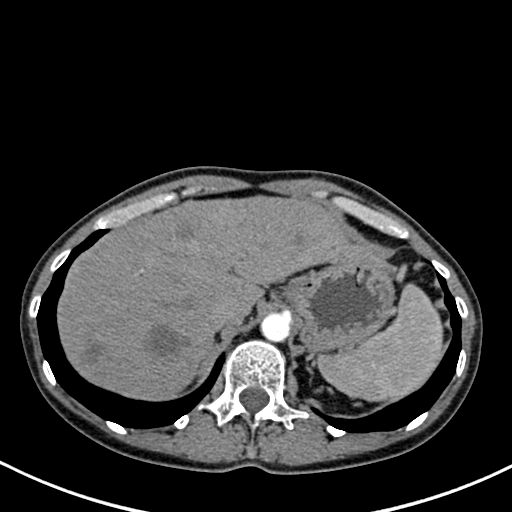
Picture 1: Axial slice of a contrast-enhanced CT, soft-tissue window (W 350, L 50).
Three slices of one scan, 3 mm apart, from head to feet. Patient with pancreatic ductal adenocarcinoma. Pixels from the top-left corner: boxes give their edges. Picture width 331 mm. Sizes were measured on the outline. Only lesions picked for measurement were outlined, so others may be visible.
[{"finding": "hepatic mass", "details": "28 × 27 mm, mean 30 HU", "box": "(left=144, top=322, right=183, bottom=361)"}]
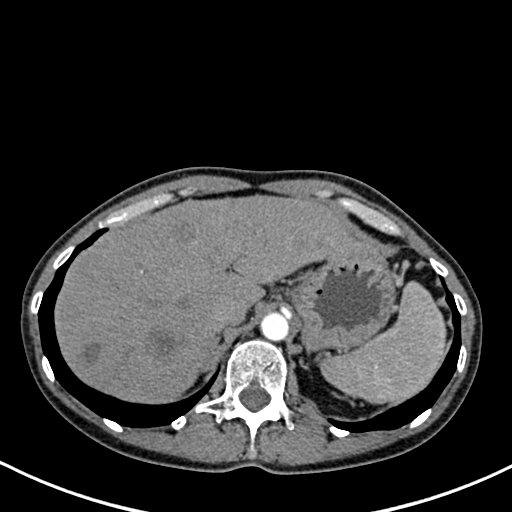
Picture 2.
[{"finding": "hepatic mass", "details": "27 × 24 mm, mean 35 HU", "box": "(left=144, top=325, right=182, bottom=360)"}]
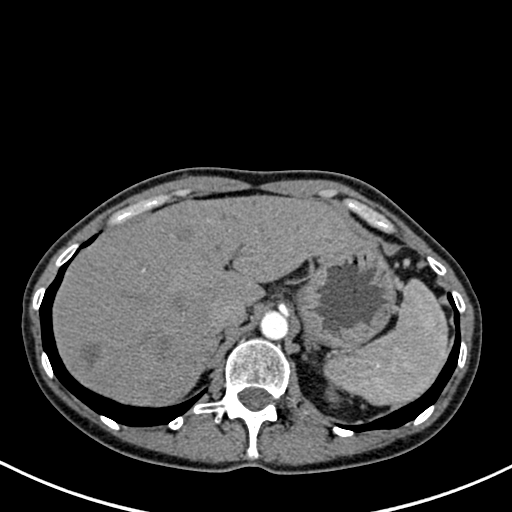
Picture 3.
[{"finding": "edge of the hepatic mass", "details": "20 mm in long axis", "box": "(left=151, top=330, right=178, bottom=355)"}]